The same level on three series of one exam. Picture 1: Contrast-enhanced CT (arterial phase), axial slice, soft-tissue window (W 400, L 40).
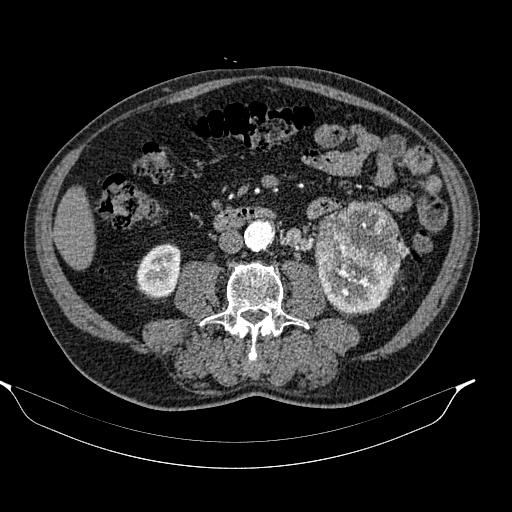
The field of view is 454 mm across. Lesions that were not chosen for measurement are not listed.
A left renal mass is seen (8.0 × 7.0 cm, mean 65 HU).
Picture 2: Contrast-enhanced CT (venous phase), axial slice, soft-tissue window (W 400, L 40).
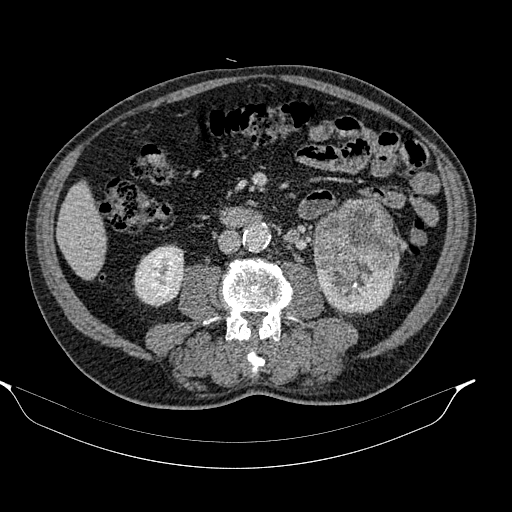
Left renal mass: 8.1 cm in long axis, mean 55 HU.
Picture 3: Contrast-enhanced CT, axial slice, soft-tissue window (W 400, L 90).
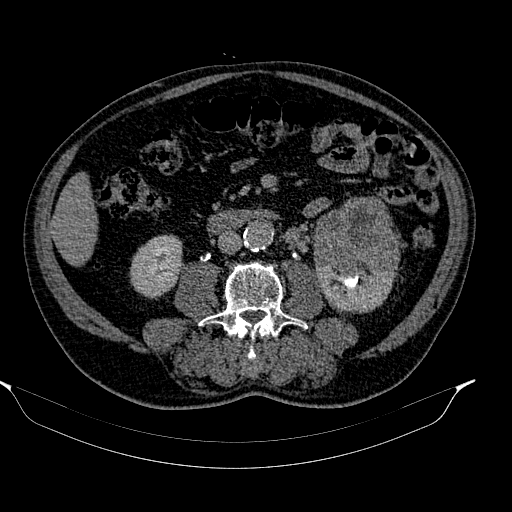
Left renal mass: 8.2 × 7.7 cm, mean 50 HU.
The left renal mass measures 65 HU on picture 1 (arterial phase), 55 HU on picture 2 (venous phase) and 50 HU on picture 3.
Pathology of the left renal mass: clear cell RCC.